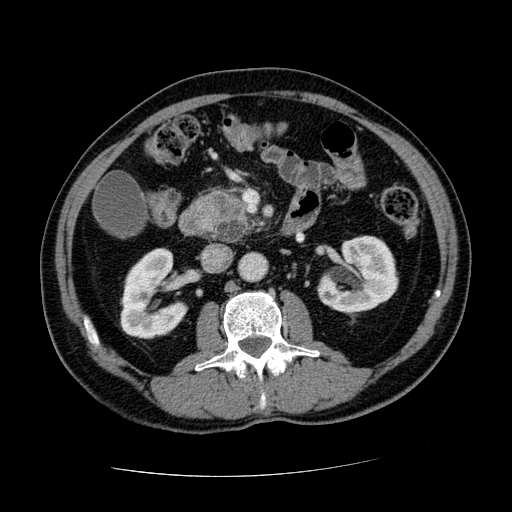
TECHNIQUE: CT, axial slice, soft-tissue window (W 360, L 60).
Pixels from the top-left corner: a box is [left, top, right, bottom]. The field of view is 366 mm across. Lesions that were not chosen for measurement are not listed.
FINDINGS: The region outlined for the tumor in the pancreas is seen (4.0 cm in long axis, averaging 65 HU); box [193, 190, 246, 238].